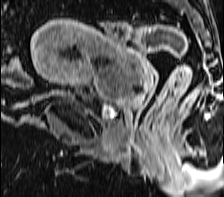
TECHNIQUE: Post-contrast fat-suppressed T1-weighted MRI, sagittal reformat.
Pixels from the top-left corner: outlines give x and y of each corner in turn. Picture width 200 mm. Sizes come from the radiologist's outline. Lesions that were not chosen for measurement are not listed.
FINDINGS: The picture shows the tumor-bearing uterus, 121 × 61 mm; <outline>51 18 74 18 112 36 117 45 137 49 153 65 159 76 145 108 139 115 125 115 122 108 113 101 101 100 93 85 54 84 40 77 30 48 31 38 38 27</outline>.
IMPRESSION: The tumor in the uterus proved to be endometrioid adenocarcinoma of the endometrium.